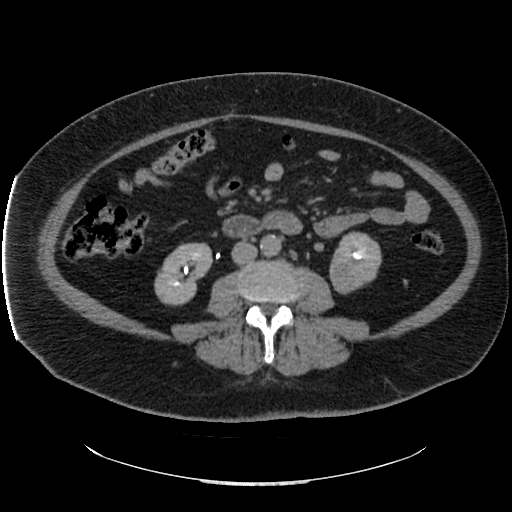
Picture 1: Contrast-enhanced CT (delayed phase), axial slice, soft-tissue window, mean of 3 thin slices.
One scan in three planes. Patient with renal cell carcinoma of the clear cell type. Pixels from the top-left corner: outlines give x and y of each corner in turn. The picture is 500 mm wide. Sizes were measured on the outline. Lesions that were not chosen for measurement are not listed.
FINDINGS: Tumor in the left kidney: 4.0 × 3.5 cm; <outline>341 254 350 256 362 264 367 272 366 280 362 286 346 292 338 291 335 289 330 273 331 261 333 257</outline>.
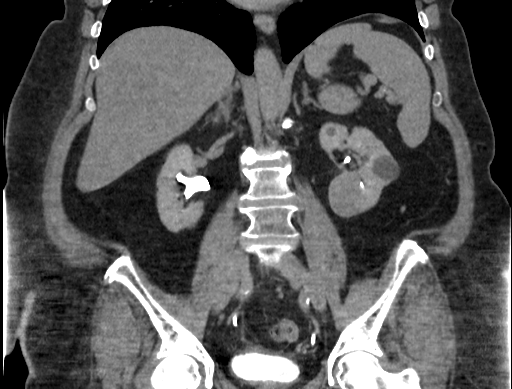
Picture 2: Coronal reformat of a contrast-enhanced CT (delayed phase), soft-tissue window (W 400, L 40).
FINDINGS: Tumor in the left kidney: 4.7 × 3.9 cm; <outline>342 171 354 171 359 173 361 180 359 184 367 199 365 202 367 203 365 204 366 207 349 218 335 213 331 206 329 195 331 181</outline>.
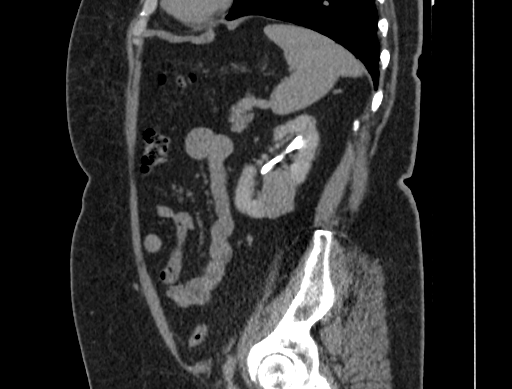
Picture 3: Sagittal reformat of a contrast-enhanced CT (delayed phase), soft-tissue window.
FINDINGS: Tumor in the left kidney: 4.8 × 3.6 cm; <outline>268 171 281 171 292 179 295 187 292 210 276 218 265 217 255 206 258 200 257 193 261 192 262 175</outline>.
In three dimensions the tumor in the left kidney is 4.3 × 3.5 × 4.6 cm (long axis, short axis, height), with a volume near 33 mL. Its size fits the recorded stage, pT1b.